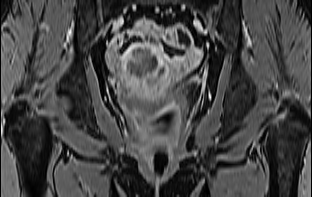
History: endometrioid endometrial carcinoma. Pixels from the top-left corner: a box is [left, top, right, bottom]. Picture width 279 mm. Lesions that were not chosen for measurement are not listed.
The picture shows the uterus with the tumor inside it, 53 × 48 mm; box [119, 43, 177, 97].
Post-contrast fat-suppressed T1-weighted MRI, coronal reformat.